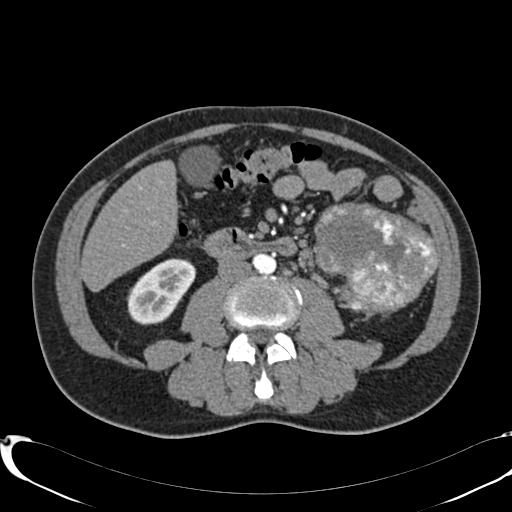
Picture 1: Axial slice of an arterial-phase CT, soft-tissue window, mean of 3 thin slices.
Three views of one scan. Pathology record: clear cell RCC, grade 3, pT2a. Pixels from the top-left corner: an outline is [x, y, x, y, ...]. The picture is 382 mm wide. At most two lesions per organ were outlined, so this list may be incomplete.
[{"finding": "region outlined for the tumor in the left kidney", "details": "96 × 79 mm", "outline": "[350, 201, 367, 203, 407, 219, 432, 236, 438, 253, 437, 265, 411, 303, 376, 313, 363, 313, 352, 309, 353, 284, 348, 275, 323, 270, 315, 257, 314, 230, 328, 207]"}]
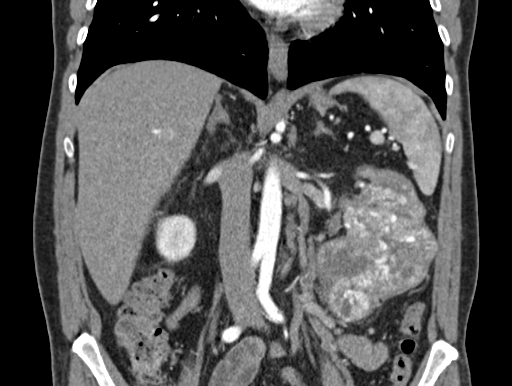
Picture 2: Contrast-enhanced CT (arterial phase), coronal reformat, soft-tissue window.
[{"finding": "region outlined for the tumor in the left kidney", "details": "122 mm in long axis", "outline": "[380, 169, 395, 170, 410, 181, 417, 200, 424, 209, 426, 226, 432, 233, 437, 250, 420, 282, 386, 300, 386, 306, 382, 310, 372, 311, 371, 318, 358, 322, 335, 321, 331, 312, 324, 309, 321, 294, 322, 276, 317, 264, 318, 249, 326, 241, 340, 239, 346, 233, 350, 225, 343, 217, 347, 208, 344, 205, 350, 203, 353, 196, 367, 187, 370, 180, 375, 176, 373, 173]"}]
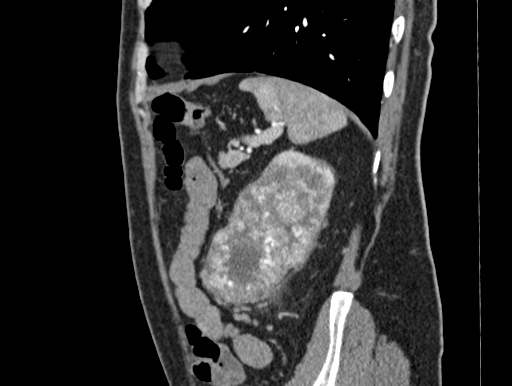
Picture 3: Sagittal reformat of a contrast-enhanced CT (arterial phase), soft-tissue window.
[{"finding": "region outlined for the tumor in the left kidney", "details": "124 × 71 mm", "outline": "[277, 159, 292, 166, 310, 166, 319, 174, 322, 183, 327, 186, 326, 192, 315, 197, 322, 205, 320, 208, 325, 213, 326, 220, 315, 239, 317, 243, 313, 251, 306, 257, 303, 266, 289, 268, 286, 272, 287, 283, 278, 295, 281, 299, 276, 302, 282, 303, 281, 305, 285, 307, 279, 310, 230, 310, 231, 308, 215, 301, 206, 291, 199, 272, 206, 263, 204, 260, 209, 254, 210, 239, 214, 233, 223, 227, 231, 216, 230, 212, 236, 198, 260, 176, 267, 165]"}]
In three dimensions the region outlined for the tumor in the left kidney is 97 × 79 × 124 mm (long axis, short axis, height), with a volume near 380 mL.